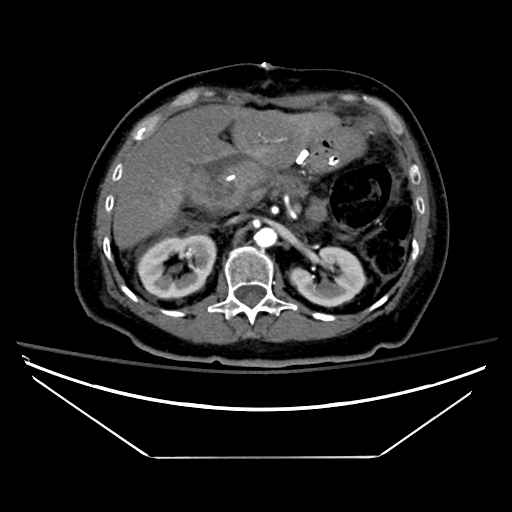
Picture 1: Contrast-enhanced CT, axial slice, soft-tissue window.
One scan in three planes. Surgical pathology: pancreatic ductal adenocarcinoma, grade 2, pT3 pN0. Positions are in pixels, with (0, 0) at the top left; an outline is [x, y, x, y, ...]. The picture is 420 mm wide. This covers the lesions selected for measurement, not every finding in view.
Measured lesion:
- Tumor in the head of the pancreas: 2.7 × 1.9 cm; outline [213, 178, 220, 182, 233, 182, 235, 186, 233, 192, 230, 196, 223, 199, 217, 200, 208, 198, 204, 192, 204, 188, 205, 184]
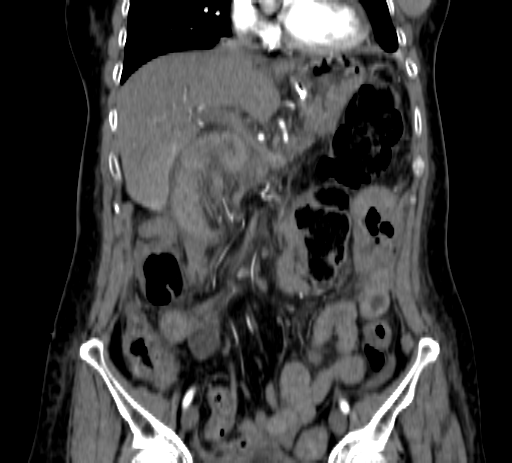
Picture 2: Coronal reformat of a contrast-enhanced CT, soft-tissue window (W 300, L 70).
- Tumor in the head of the pancreas: 2.6 × 1.2 cm; outline [208, 140, 228, 140, 234, 146, 234, 153, 209, 154, 209, 150, 204, 147]
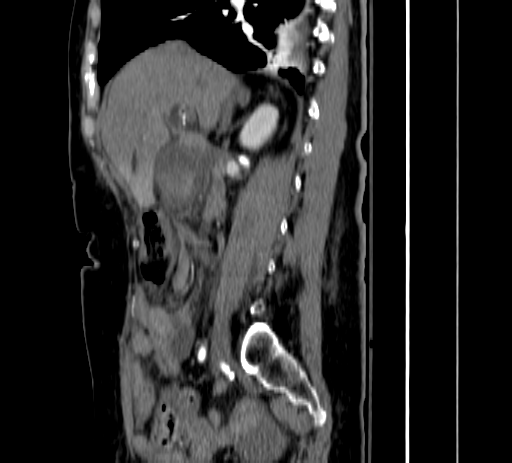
Picture 3: Sagittal reformat of a contrast-enhanced CT, soft-tissue window (W 300, L 70).
- Tumor in the head of the pancreas: 2.0 × 1.3 cm; outline [185, 140, 200, 141, 200, 147, 195, 150, 198, 154, 184, 154, 179, 151, 179, 147]
Whole tumor in the head of the pancreas: 2.7 × 1.9 × 1.2 cm (long axis, short axis, height); volume about 3.3 mL.